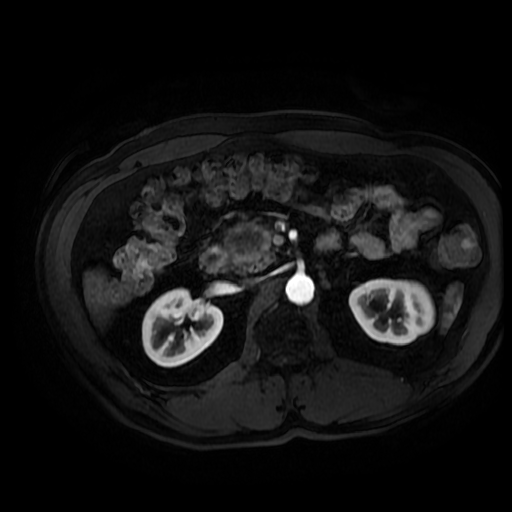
Picture 1: Axial slice of a post-contrast fat-suppressed T1-weighted MRI.
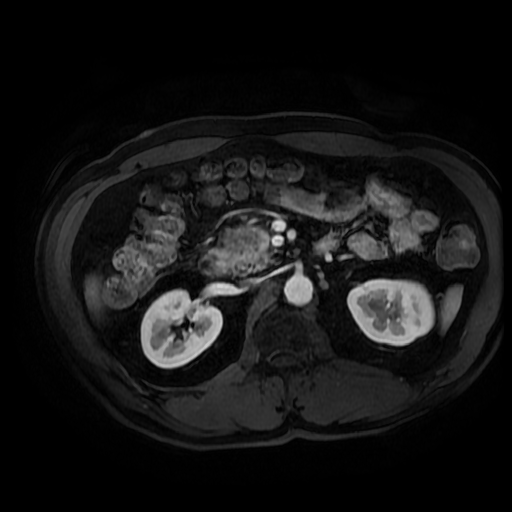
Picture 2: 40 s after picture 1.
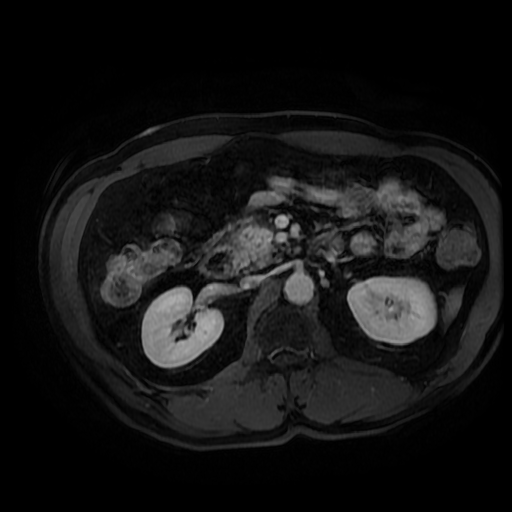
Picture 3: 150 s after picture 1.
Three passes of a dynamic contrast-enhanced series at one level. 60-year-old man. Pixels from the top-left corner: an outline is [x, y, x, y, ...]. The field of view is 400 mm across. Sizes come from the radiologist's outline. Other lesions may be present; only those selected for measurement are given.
FINDINGS: Tumor in the head of the pancreas: 28 × 22 mm; outline [246, 225, 263, 226, 271, 229, 272, 240, 269, 246, 264, 250, 257, 252, 250, 252, 241, 247, 238, 240, 239, 229].
IMPRESSION: Tissue diagnosis of the tumor in the head of the pancreas: ductal adenocarcinoma of the pancreas.